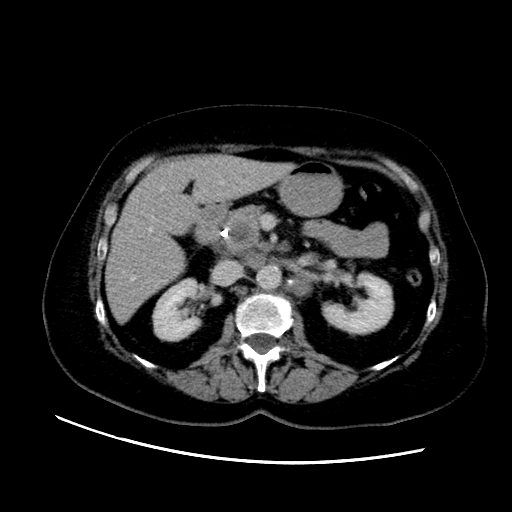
Picture 1: Contrast-enhanced CT, axial slice, soft-tissue window (W 300, L 70).
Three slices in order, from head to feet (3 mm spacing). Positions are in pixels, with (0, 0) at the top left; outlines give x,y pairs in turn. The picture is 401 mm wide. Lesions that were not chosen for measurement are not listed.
FINDINGS:
1. Lesion in the pancreas: 26 mm in long axis, about 55 HU; outline (239,217,251,218,254,222,255,227,254,240,250,245,244,247,237,247,232,245,229,241,228,236,231,223).
2. A para-aortic lymph node (no. 1) is seen (17 × 13 mm, about 65 HU); outline (252,251,262,254,264,256,264,262,258,267,251,267,247,265,244,259,245,252).
3. The edge of the para-aortic lymph node (no. 2) is seen (16 × 15 mm); outline (299,277,307,279,311,284,311,291,306,295,298,295,293,291,294,282).
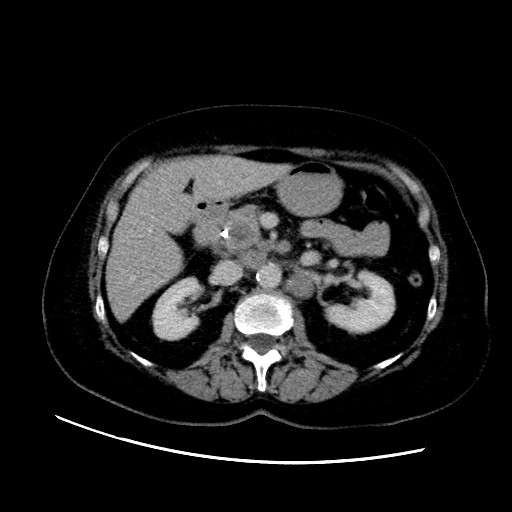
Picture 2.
FINDINGS:
1. Lesion in the pancreas: 23 mm in long axis, mean 55 HU; outline (244,219,249,220,253,226,253,237,248,245,237,246,230,241,230,228,235,221).
2. Para-aortic lymph node (no. 1): 15 mm in short axis, averaging 70 HU; outline (247,249,260,251,264,254,265,261,258,268,246,267,240,259,241,251).
3. Para-aortic lymph node (no. 2): 21 × 18 mm, mean 60 HU; outline (297,273,306,274,312,281,313,291,308,297,298,297,291,291,290,280,292,276).
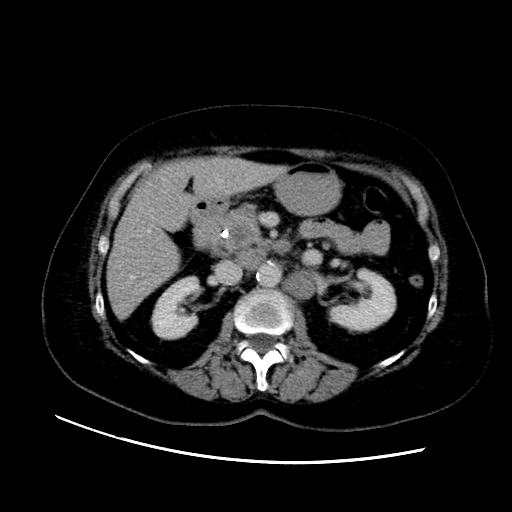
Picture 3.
FINDINGS:
1. A lesion in the pancreas is seen (20 × 17 mm, about 60 HU); outline (239,221,244,221,248,223,251,226,252,231,250,241,243,245,234,244,230,238,230,231,232,226,235,223).
2. Para-aortic lymph node (no. 1): 18 mm in short axis, about 75 HU; outline (248,248,259,249,264,253,264,259,259,267,254,269,246,268,241,266,237,260,238,253,241,250).
3. A para-aortic lymph node (no. 2) is seen (23 mm in short axis, about 60 HU); outline (296,270,308,270,312,272,314,275,314,290,312,295,307,298,297,297,291,294,288,289,288,278).